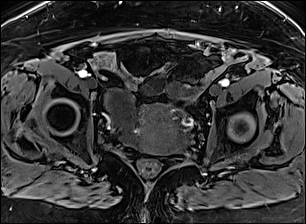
Picture 1: Axial slice of a post-contrast fat-suppressed T1-weighted MRI.
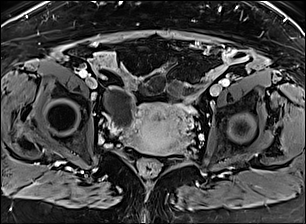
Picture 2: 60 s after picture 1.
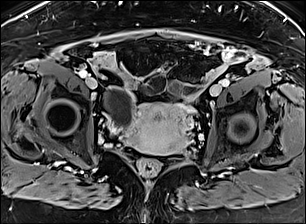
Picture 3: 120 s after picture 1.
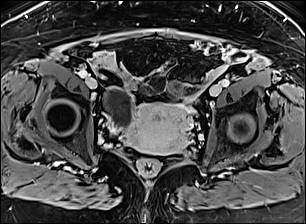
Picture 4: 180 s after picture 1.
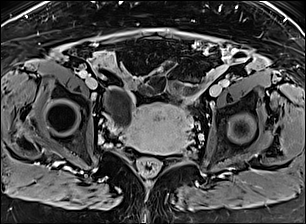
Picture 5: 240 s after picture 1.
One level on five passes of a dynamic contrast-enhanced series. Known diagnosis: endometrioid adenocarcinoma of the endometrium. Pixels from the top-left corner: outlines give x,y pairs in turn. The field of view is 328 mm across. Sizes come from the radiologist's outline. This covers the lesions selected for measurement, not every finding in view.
FINDINGS:
1. The outer part of the right ovarian mass is seen (48 mm in long axis); outline (119,87,127,91,132,100,133,107,131,121,127,127,119,128,112,123,110,117,104,105,103,98,107,88).
2. The picture shows an endometrial mass, 46 × 36 mm; outline (160,106,165,108,175,131,174,137,167,144,151,147,143,142,141,132,149,110).
3. The picture shows the outer part of the left ovarian lesion, 46 mm in long axis; outline (155,75,164,75,169,81,180,81,181,83,179,92,175,96,170,95,165,90,156,95,148,96,141,93,139,88,141,84,148,81).